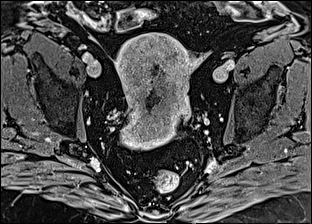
Picture 1: Post-contrast fat-suppressed T1-weighted MRI, axial slice. 279 mm wide.
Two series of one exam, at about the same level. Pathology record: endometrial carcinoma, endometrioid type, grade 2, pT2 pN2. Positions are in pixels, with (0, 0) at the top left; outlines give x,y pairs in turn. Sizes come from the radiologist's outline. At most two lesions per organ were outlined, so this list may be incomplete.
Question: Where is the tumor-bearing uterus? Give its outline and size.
Answer: Outline (145,33,167,34,181,44,189,61,190,76,176,130,165,144,148,149,129,148,123,143,120,136,129,113,125,91,116,70,117,54,121,45,134,36), 10.8 cm in long axis.
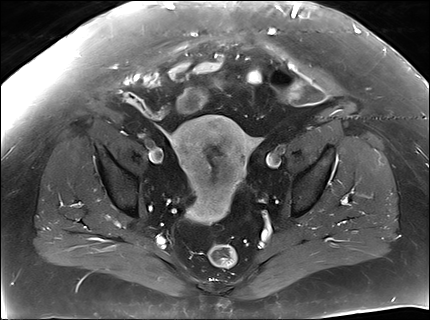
Picture 2: Post-contrast fat-suppressed T1-weighted MRI, axial slice. 403 mm wide.
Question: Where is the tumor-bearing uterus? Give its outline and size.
Answer: Outline (204,116,221,116,237,124,243,135,246,146,245,172,234,191,229,212,213,223,201,222,186,217,186,212,195,199,196,194,174,150,172,140,175,130,184,122), 10.2 × 7.1 cm.